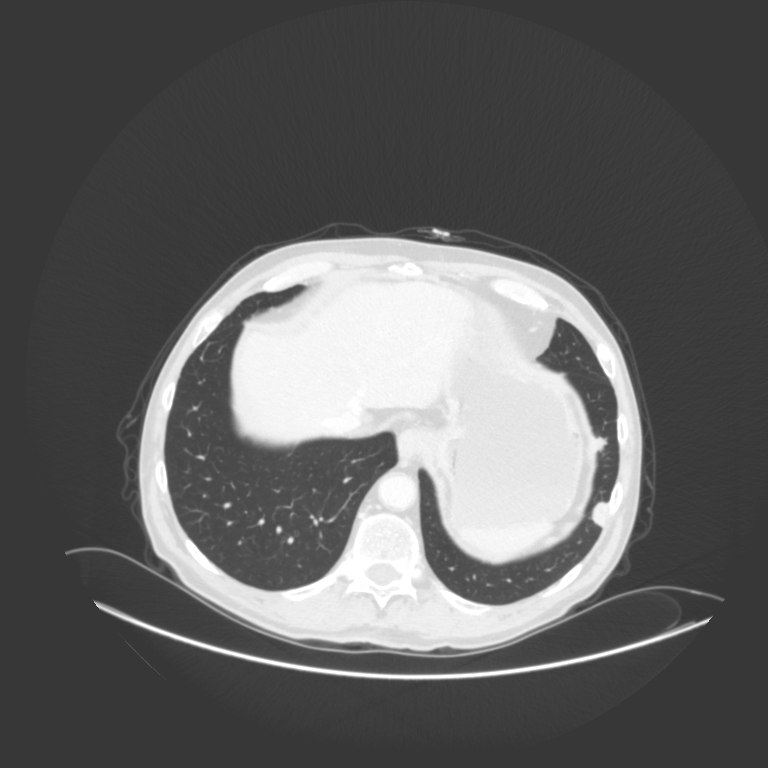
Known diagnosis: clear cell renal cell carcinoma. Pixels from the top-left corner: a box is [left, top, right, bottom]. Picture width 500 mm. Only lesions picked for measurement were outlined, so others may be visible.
- Left pulmonary lesion (no. 1): 1.5 × 0.9 cm; box [593, 502, 607, 524]
- Left pulmonary lesion (no. 2): 0.9 × 0.7 cm; box [595, 438, 605, 450]
Axial slice of a CT through the chest, lung window (W 1500, L −600).